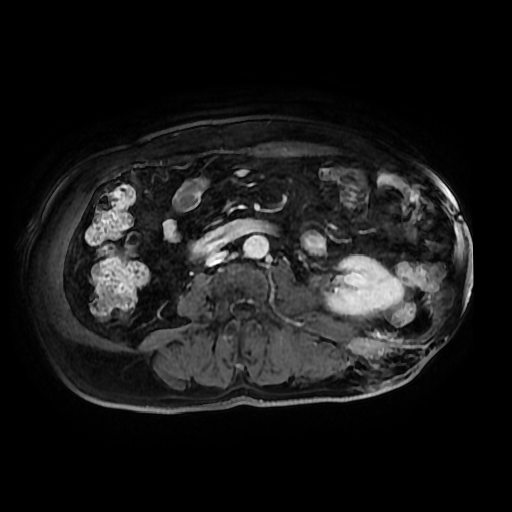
Picture 1: Post-contrast fat-suppressed T1-weighted MRI, axial slice.
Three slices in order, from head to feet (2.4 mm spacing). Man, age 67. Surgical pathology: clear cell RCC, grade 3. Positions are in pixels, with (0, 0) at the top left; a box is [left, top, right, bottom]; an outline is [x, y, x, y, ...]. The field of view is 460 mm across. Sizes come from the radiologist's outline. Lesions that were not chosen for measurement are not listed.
[{"finding": "mass in the left kidney", "details": "3.2 × 2.7 cm", "outline": "[350, 273, 358, 273, 363, 275, 366, 283, 364, 286, 359, 287, 360, 298, 359, 303, 350, 304, 342, 297, 340, 293, 340, 289, 348, 288, 350, 285, 344, 281, 334, 284, 332, 281, 337, 275]"}, {"finding": "outer part of the mass in the posterior abdominal wall (part 1 of 2)", "details": "3.2 cm in long axis", "outline": "[356, 337, 381, 341, 384, 344, 381, 347, 375, 350, 371, 358, 366, 358, 353, 352, 349, 346, 350, 341]"}, {"finding": "outer part of the mass in the posterior abdominal wall (part 2 of 2)", "details": "1.1 cm in long axis", "box": "[369, 361, 378, 368]"}]
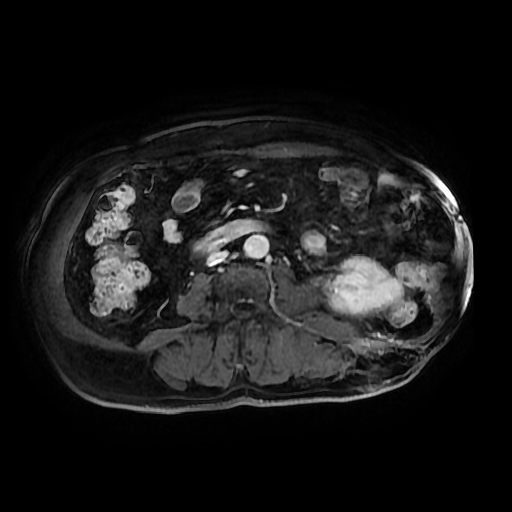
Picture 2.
[{"finding": "mass in the left kidney", "details": "3.3 × 2.9 cm", "outline": "[351, 272, 357, 272, 365, 277, 366, 287, 360, 304, 357, 306, 351, 305, 335, 294, 334, 281, 337, 276]"}, {"finding": "edge of the mass in the posterior abdominal wall", "details": "2.8 × 1.1 cm", "outline": "[355, 338, 365, 338, 381, 341, 383, 343, 379, 346, 362, 346, 357, 350, 353, 346, 353, 341]"}]
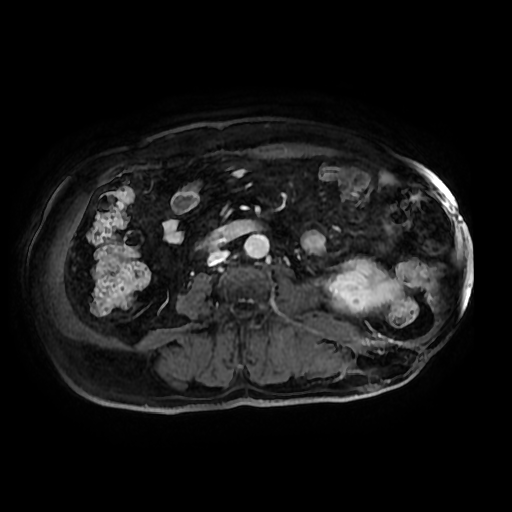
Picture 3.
[{"finding": "mass in the left kidney", "details": "3.6 cm in long axis", "outline": "[358, 272, 367, 281, 368, 292, 362, 306, 357, 308, 332, 294, 329, 288, 336, 276, 341, 273]"}]